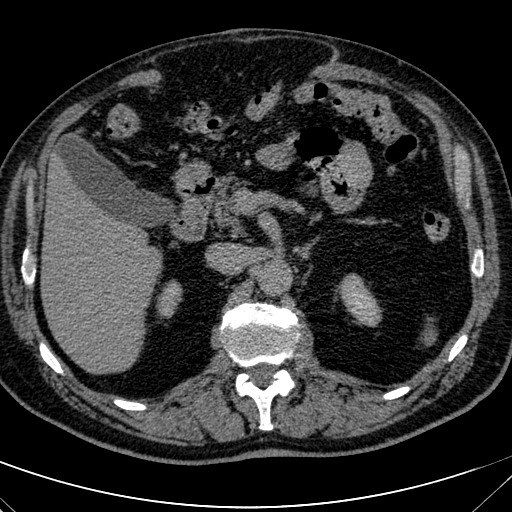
Picture 1: Contrast-enhanced CT (delayed phase), axial slice, soft-tissue window (W 360, L 60).
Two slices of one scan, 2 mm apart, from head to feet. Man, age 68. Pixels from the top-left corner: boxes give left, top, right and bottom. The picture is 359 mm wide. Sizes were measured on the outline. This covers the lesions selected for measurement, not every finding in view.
[{"finding": "left adrenal lesion", "details": "9 × 7 mm", "box": "<box>298 247 309 257</box>"}]
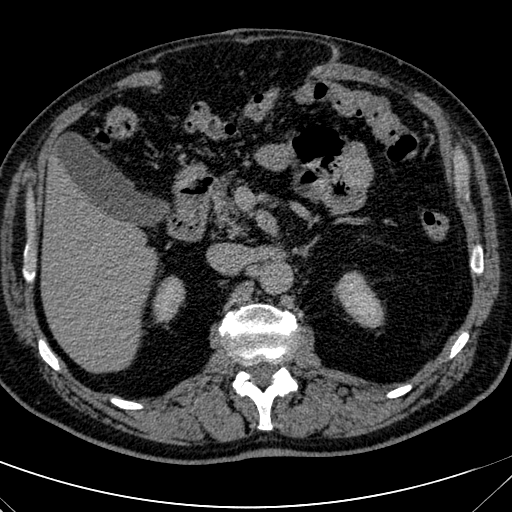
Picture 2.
[{"finding": "outer part of the left adrenal lesion", "details": "7 mm in long axis", "box": "<box>298 248 307 255</box>"}]